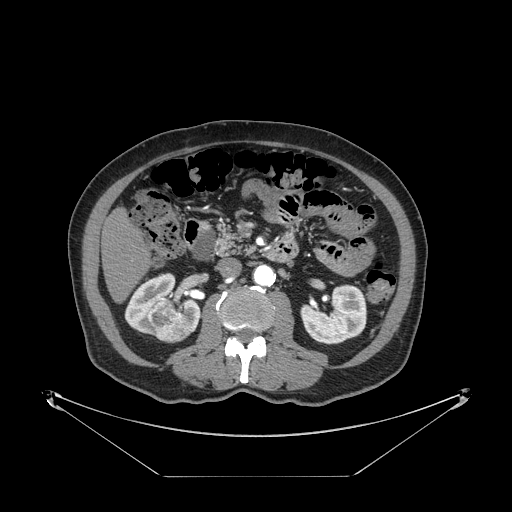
Picture 1: Contrast-enhanced CT, axial slice, soft-tissue window (W 400, L 40), mean of 5 thin slices.
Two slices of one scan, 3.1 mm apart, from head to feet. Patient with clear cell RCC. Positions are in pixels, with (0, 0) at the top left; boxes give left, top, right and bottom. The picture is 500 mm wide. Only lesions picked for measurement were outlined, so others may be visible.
FINDINGS: A tumor in the right kidney is seen (40 × 31 mm); <box>148 300 185 338</box>.
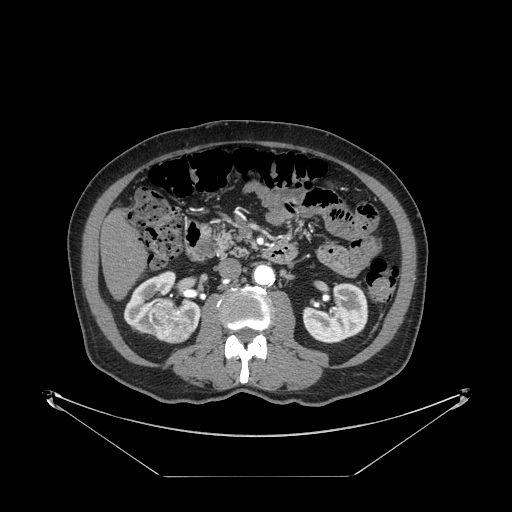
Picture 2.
FINDINGS: A tumor in the right kidney is seen (46 × 36 mm); <box>149 299 190 342</box>.